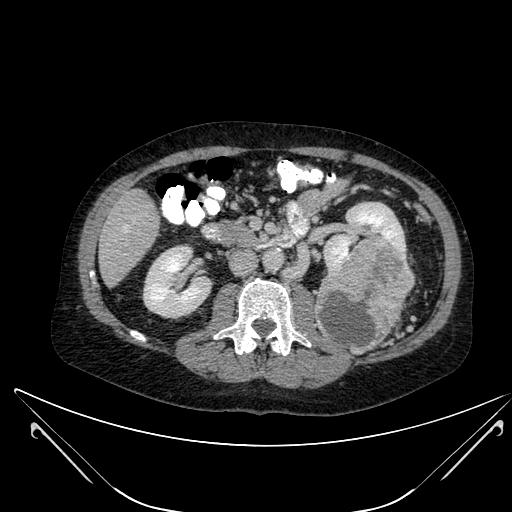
Picture 1: Venous-phase CT, axial slice, soft-tissue window (W 350, L 50).
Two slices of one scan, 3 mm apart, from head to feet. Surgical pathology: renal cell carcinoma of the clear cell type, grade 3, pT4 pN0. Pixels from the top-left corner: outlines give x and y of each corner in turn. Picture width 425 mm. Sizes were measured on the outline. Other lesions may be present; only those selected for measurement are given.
The picture shows a left renal mass, 98 × 70 mm, about 70 HU; <outline>372 236 383 237 397 247 413 276 413 285 404 297 397 319 377 344 366 349 337 345 325 338 316 321 315 307 321 283 330 268 362 240</outline>.
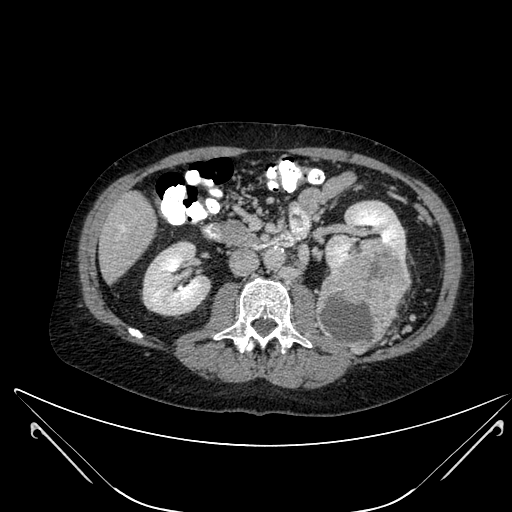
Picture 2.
Left renal mass: 95 × 65 mm, averaging 70 HU; <outline>382 239 402 256 409 277 408 288 396 308 392 322 377 341 364 346 337 343 324 334 317 321 316 306 323 283 338 263 359 252 361 241</outline>.